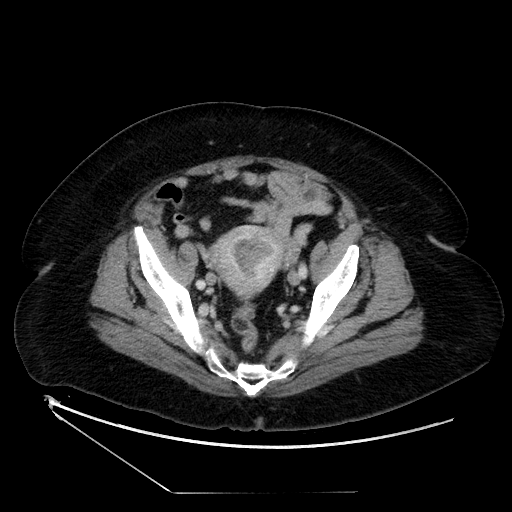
Picture 1: Contrast-enhanced CT, axial slice, soft-tissue window (W 360, L 60).
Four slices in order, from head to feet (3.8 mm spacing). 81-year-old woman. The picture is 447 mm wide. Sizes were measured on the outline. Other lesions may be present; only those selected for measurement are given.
Uterus (wall and tumor together): 66 mm in long axis, mean 100 HU.
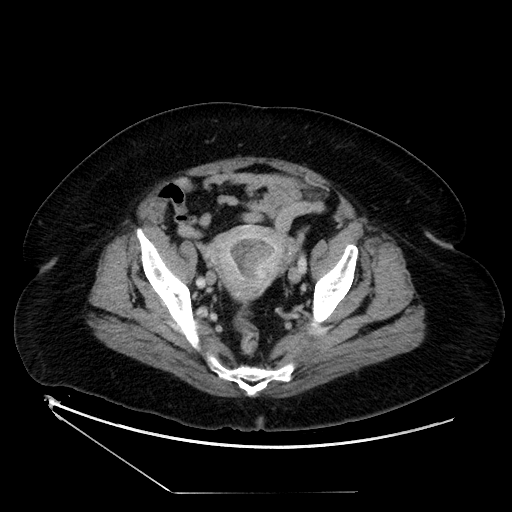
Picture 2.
Uterus (wall and tumor together): 70 × 64 mm, averaging 100 HU.
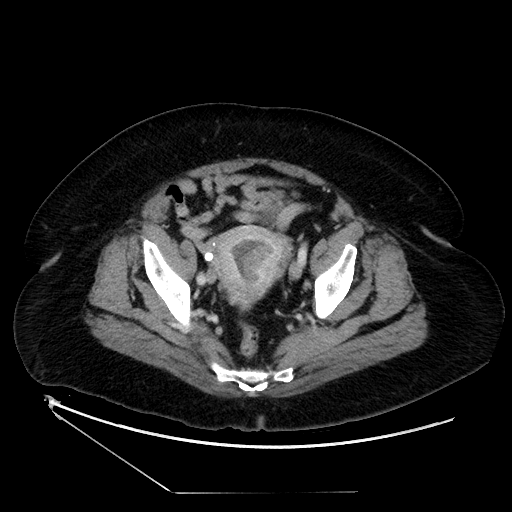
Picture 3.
Uterus (wall and tumor together): 75 × 64 mm, averaging 95 HU.
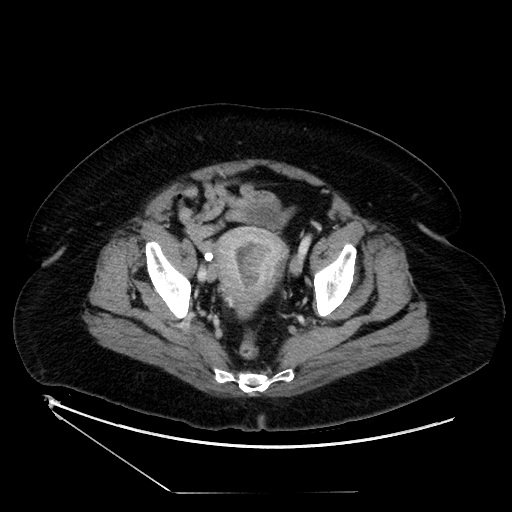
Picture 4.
The uterus (wall and tumor together) is seen (82 × 63 mm, about 95 HU).